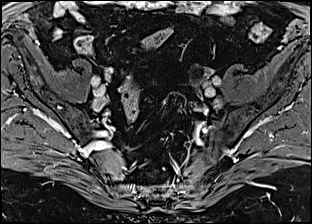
Picture 1: Axial slice of a post-contrast fat-suppressed T1-weighted MRI.
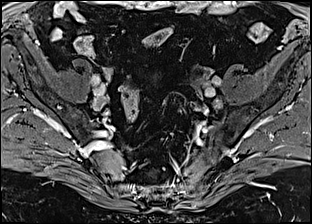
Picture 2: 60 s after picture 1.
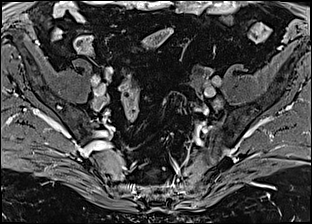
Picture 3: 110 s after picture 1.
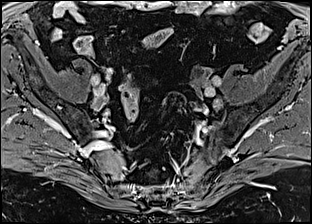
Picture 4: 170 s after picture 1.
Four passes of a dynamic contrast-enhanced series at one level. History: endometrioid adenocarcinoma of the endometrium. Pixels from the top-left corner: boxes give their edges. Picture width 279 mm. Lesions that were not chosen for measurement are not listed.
The picture shows the region outlined as a left pelvic lymph node, box (left=191, top=66, right=204, bottom=78). The picture shows a left iliac lymph node, 10 mm in short axis; box (left=212, top=95, right=224, bottom=112).